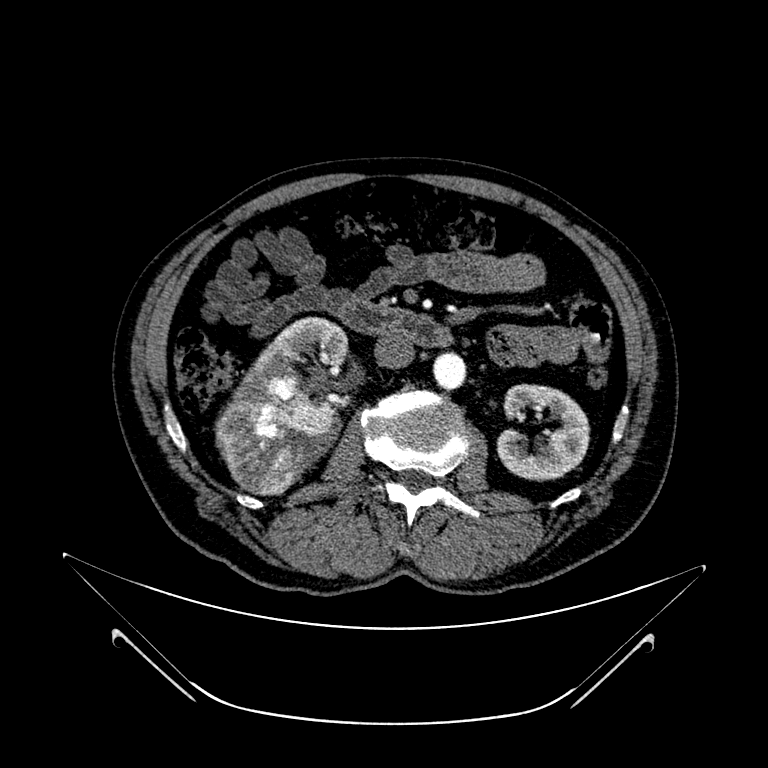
Picture 1: Axial slice of an arterial-phase CT, soft-tissue window.
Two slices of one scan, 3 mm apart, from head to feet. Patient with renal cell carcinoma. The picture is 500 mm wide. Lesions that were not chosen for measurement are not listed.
- Outlined region in the right kidney: 8.8 × 7.9 cm
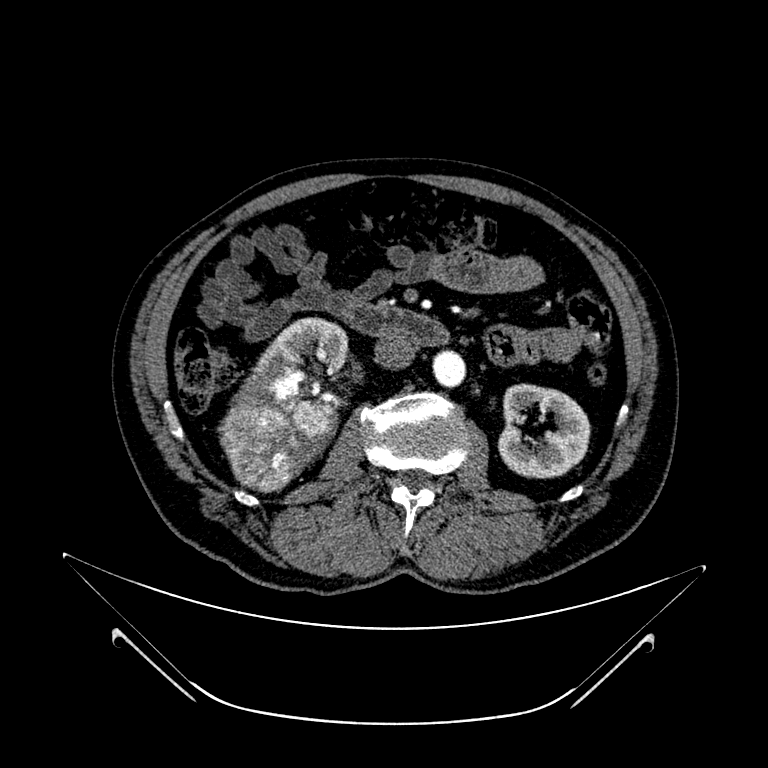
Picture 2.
- Outlined region in the right kidney: 8.4 × 7.4 cm